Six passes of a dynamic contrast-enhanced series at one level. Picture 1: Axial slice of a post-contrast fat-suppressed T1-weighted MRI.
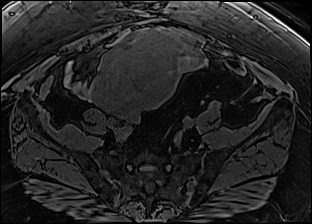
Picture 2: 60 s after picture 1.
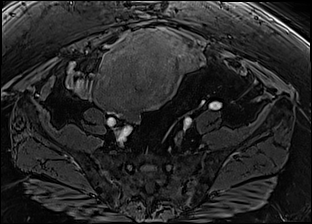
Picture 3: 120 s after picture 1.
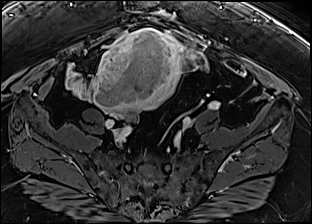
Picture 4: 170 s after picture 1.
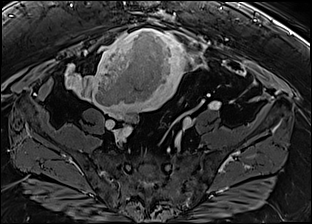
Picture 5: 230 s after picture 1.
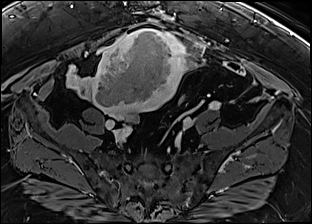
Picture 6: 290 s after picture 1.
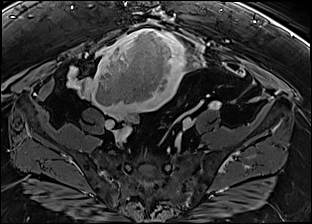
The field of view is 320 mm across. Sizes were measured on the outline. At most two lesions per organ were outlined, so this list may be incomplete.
- Uterus (wall and tumor together): 111 mm in long axis
Compared with picture 1, the uterus (wall and tumor together) has a signal of 1.3× on picture 2, 2.3× on picture 3, 2.3× on picture 4, 2.3× on picture 5 and 2.3× on picture 6.
The tumor in the uterus proved to be endometrial carcinoma, endometrioid type.